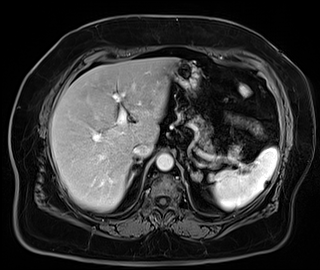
Picture 1: Axial slice of a post-contrast fat-suppressed T1-weighted MRI.
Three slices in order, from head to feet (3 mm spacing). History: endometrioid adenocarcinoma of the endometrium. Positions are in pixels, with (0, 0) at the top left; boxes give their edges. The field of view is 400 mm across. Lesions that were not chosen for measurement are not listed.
The picture shows a lesion in the left adrenal gland, 16 × 14 mm; box (left=191, top=171, right=202, bottom=182).
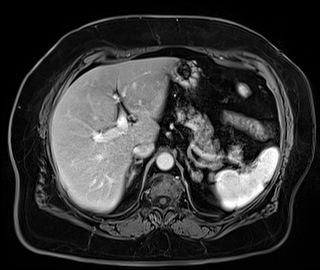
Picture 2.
The picture shows a lesion in the left adrenal gland, 16 mm in long axis; box (left=192, top=171, right=202, bottom=181).
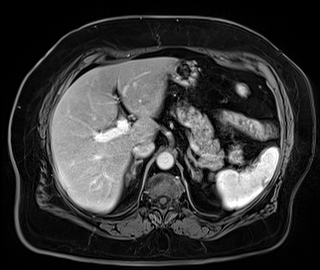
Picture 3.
Lesion in the left adrenal gland: 17 × 14 mm; box (left=192, top=170, right=202, bottom=181).